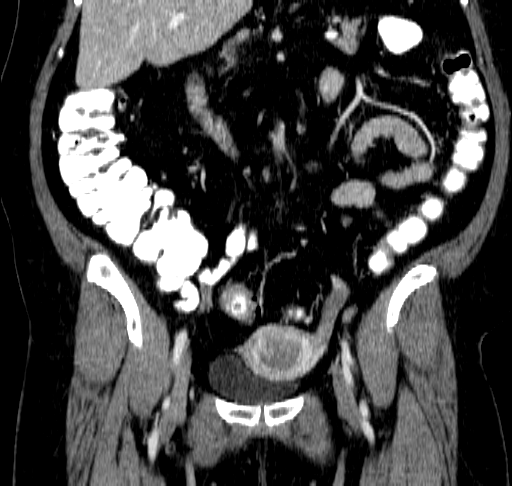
Contrast-enhanced CT, coronal reformat, soft-tissue window.
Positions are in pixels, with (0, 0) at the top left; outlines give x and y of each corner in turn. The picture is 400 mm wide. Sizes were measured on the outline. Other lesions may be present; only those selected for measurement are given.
- Region outlined for the mass in the uterus: <outline>261 333 285 333 294 339 304 339 304 353 295 370 269 370 259 363 254 353</outline>
Pathology of the mass in the uterus: endometrial carcinoma, endometrioid type.